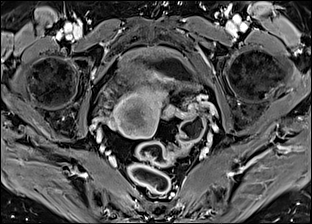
Picture 1: Post-contrast fat-suppressed T1-weighted MRI, oblique axial slice.
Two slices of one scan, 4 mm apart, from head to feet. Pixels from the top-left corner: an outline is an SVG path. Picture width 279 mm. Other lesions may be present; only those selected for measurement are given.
- Uterus with the tumor inside it: 51 mm in long axis; outline M143 90L159 91L163 95L158 123L153 135L148 138H132L122 134L117 125L114 114L116 103L124 96L132 92Z
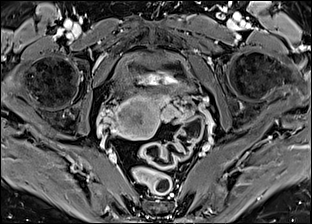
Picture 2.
- Uterus with the tumor inside it: 42 × 40 mm; outline M131 98H147L153 100L157 104L159 111L158 124L156 130L150 138L145 139H131L124 136L121 134L118 128L116 114L119 106L123 101Z
The tumor in the uterus proved to be endometrial carcinoma, endometrioid type.